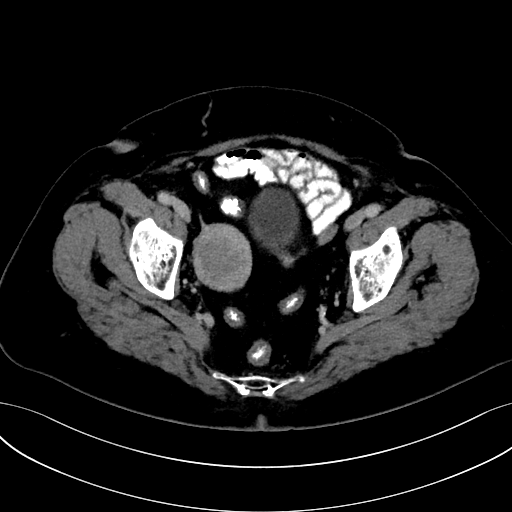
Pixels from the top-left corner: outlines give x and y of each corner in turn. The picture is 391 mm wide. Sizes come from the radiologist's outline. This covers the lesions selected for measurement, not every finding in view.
FINDINGS: Uterus (wall and tumor together): 5.5 cm in long axis, averaging 70 HU; <outline>222 223 235 228 246 239 251 251 247 280 234 291 224 292 207 287 194 267 192 249 202 228 209 224</outline>.
IMPRESSION: Pathology of the tumor in the uterus: endometrioid endometrial carcinoma.
Axial slice of a contrast-enhanced CT (venous phase), soft-tissue window (W 300, L 70), mean of 3 thin slices.